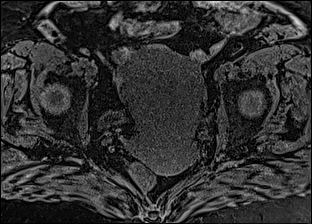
Picture 1: Post-contrast fat-suppressed T1-weighted MRI, axial slice.
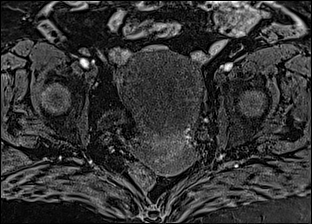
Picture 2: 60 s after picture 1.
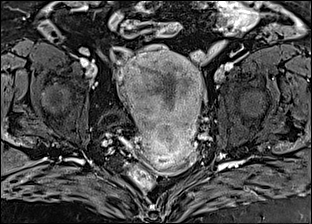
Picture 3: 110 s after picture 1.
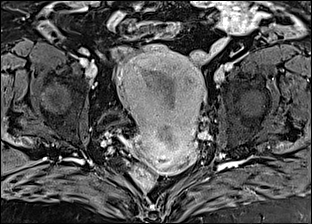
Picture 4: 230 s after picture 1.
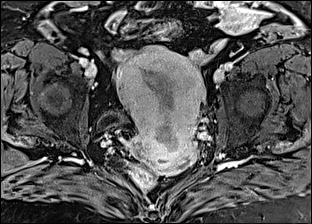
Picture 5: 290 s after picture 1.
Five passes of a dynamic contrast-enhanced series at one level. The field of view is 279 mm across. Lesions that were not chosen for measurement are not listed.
FINDINGS: The picture shows the uterus with the tumor inside it, 113 × 77 mm.